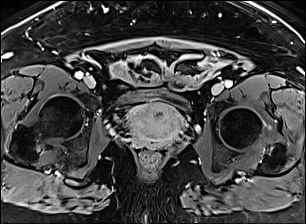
Post-contrast fat-suppressed T1-weighted MRI, axial slice.
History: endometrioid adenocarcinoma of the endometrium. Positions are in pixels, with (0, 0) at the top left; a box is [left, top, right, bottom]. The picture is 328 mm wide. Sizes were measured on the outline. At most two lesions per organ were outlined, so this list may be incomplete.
- Outer part of the endometrial mass: 3.0 × 2.6 cm; box [146, 105, 169, 132]